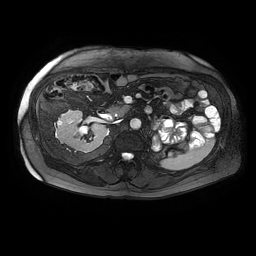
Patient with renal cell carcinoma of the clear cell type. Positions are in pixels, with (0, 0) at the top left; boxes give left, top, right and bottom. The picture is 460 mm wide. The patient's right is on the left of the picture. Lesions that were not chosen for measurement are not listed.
- Mass in the right kidney: 11 × 8 mm; <box>57 121 62 125</box>
Axial slice of a balanced steady-state MRI.